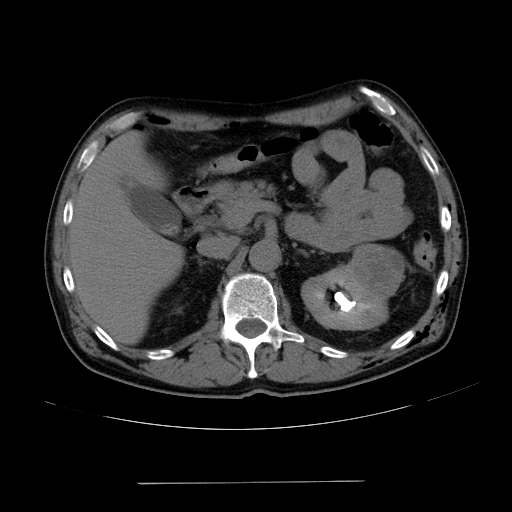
Picture 1: Contrast-enhanced CT, axial slice, soft-tissue window (W 400, L 90).
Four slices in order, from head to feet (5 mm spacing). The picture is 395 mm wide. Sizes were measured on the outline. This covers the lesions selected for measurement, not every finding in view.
FINDINGS: Tumor in the left kidney: 4.7 × 4.1 cm.
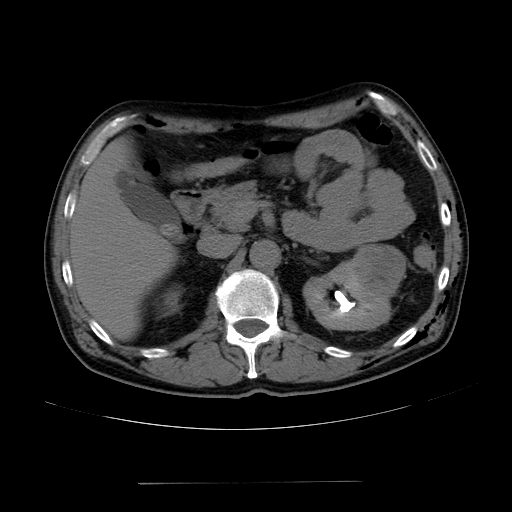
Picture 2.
FINDINGS: The picture shows a tumor in the left kidney, 4.5 × 4.3 cm.
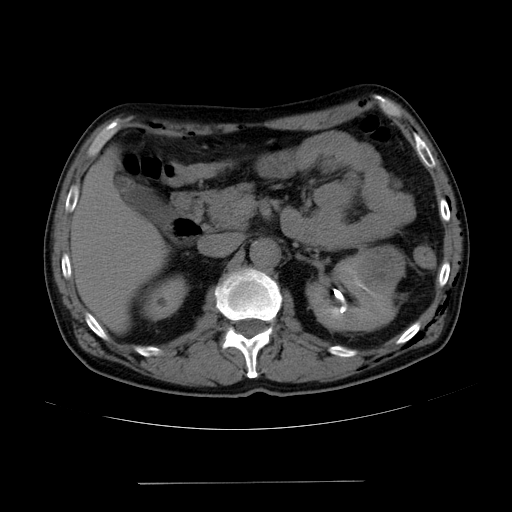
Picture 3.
FINDINGS: Tumor in the left kidney: 4.0 cm in long axis.
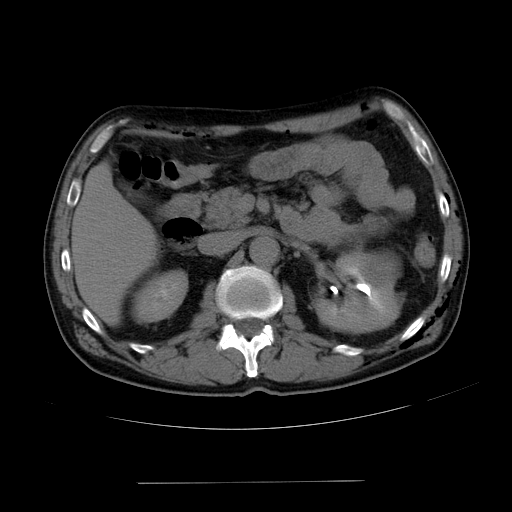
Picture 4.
FINDINGS: The picture shows a tumor in the left kidney, 3.5 × 3.1 cm.
IMPRESSION: Pathology of the tumor in the left kidney: clear cell RCC.